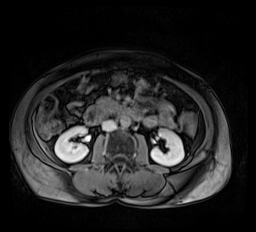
Axial slice of a post-contrast fat-suppressed T1-weighted MRI.
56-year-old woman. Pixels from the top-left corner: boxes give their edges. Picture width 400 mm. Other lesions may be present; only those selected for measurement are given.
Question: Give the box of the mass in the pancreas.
Answer: Box (left=97, top=96, right=117, bottom=112), 3.3 × 2.4 cm.